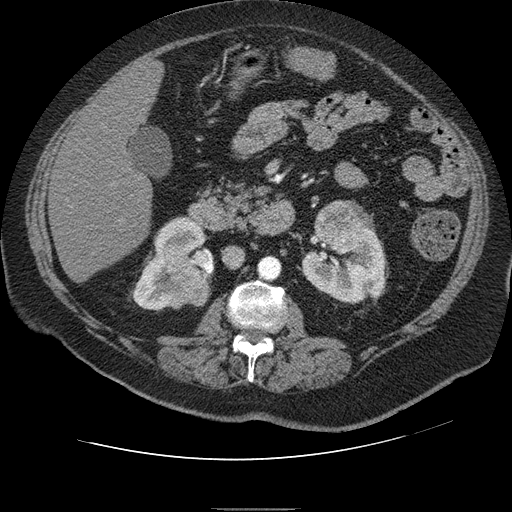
Picture 1: Axial slice of a contrast-enhanced CT, soft-tissue window.
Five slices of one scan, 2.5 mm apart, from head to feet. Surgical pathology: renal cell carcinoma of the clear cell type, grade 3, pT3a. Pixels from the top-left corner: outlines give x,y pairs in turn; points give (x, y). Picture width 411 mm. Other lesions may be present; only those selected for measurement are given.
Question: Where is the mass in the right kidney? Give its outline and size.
Answer: Outline (171,243,182,246,189,262,203,273,209,284,209,297,206,303,190,304,172,283,166,265,166,249), 5.6 × 2.4 cm.
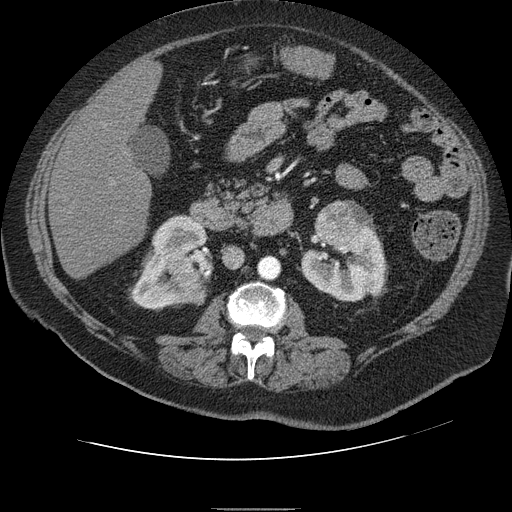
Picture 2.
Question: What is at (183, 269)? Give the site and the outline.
Answer: Mass in the right kidney, 4.7 × 2.0 cm; outline (181,253,191,261,204,291,204,300,201,303,189,303,175,284,167,269,167,259,170,254).
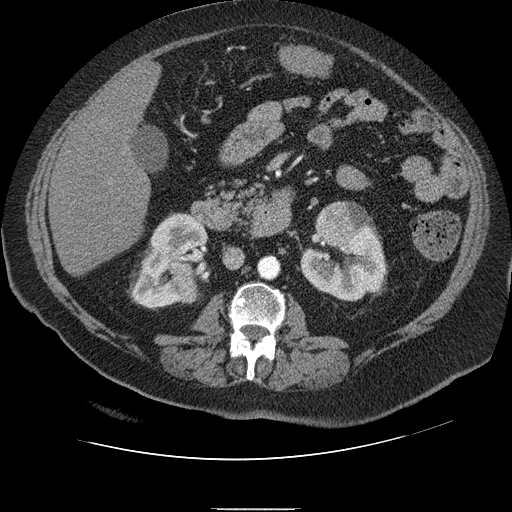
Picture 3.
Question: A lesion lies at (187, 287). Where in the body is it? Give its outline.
Answer: Edge of the mass in the right kidney, 3.8 × 1.8 cm; outline (175,262,176,264,185,264,191,268,196,291,196,298,194,303,187,303,179,297,172,278,170,269,170,263).
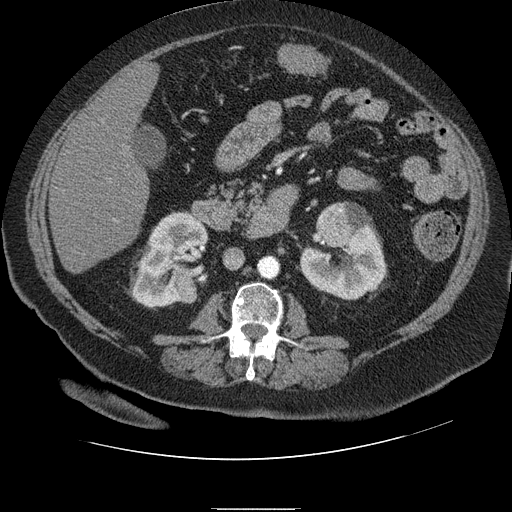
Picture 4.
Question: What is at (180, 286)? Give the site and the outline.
Answer: Edge of the mass in the right kidney, 3.0 × 1.6 cm; outline (178,269,183,269,186,270,192,277,195,285,196,298,194,302,192,303,187,303,182,300,181,295,174,285,174,272).
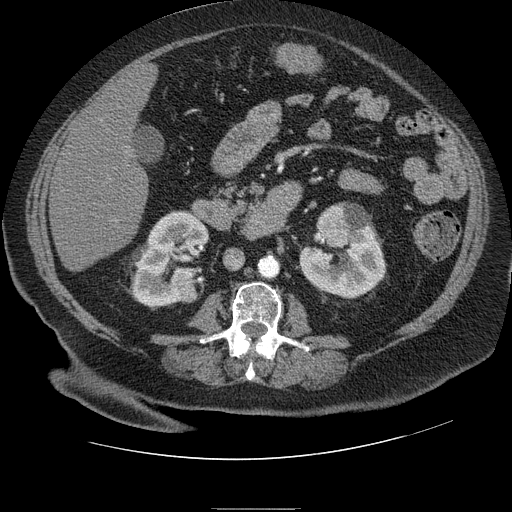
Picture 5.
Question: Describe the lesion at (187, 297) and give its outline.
Answer: Edge of the mass in the right kidney, 2.7 cm in long axis; outline (178,271,187,273,193,280,197,295,191,301,181,301,177,294,174,285,174,277).